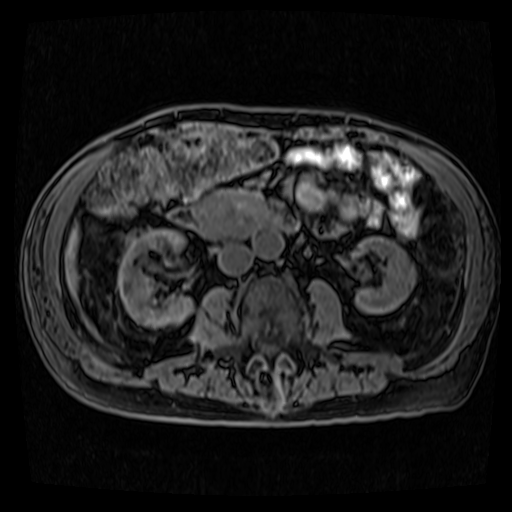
Picture 1: Axial slice of a fat-suppressed T1-weighted MRI.
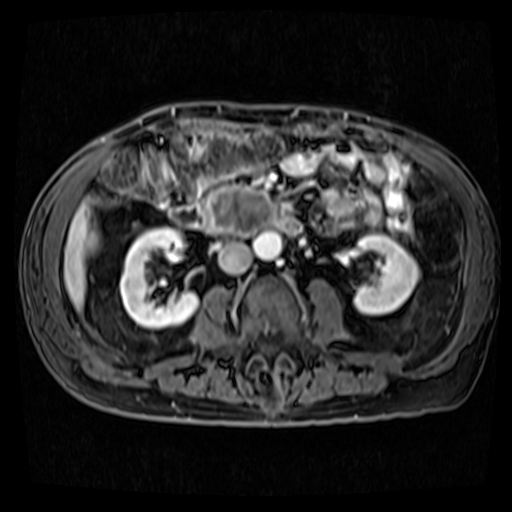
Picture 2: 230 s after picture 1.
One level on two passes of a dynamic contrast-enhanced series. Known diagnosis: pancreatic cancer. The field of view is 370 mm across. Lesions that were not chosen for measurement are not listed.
FINDINGS: Mass in the pancreas: 5.0 × 3.5 cm.
Compared with picture 1, the mass in the pancreas has a signal of 1.3× on picture 2.